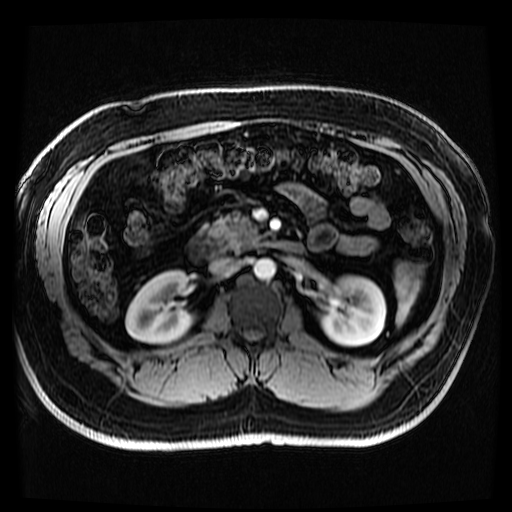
Picture 1: Axial slice of a post-contrast fat-suppressed T1-weighted MRI.
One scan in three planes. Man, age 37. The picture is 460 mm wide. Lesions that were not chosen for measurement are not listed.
- Mass in the head of the pancreas: 32 × 17 mm
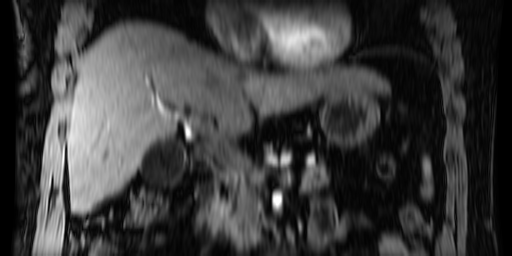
Picture 2: Coronal reformat of a post-contrast fat-suppressed T1-weighted MRI.
- Mass in the head of the pancreas: 36 mm in long axis
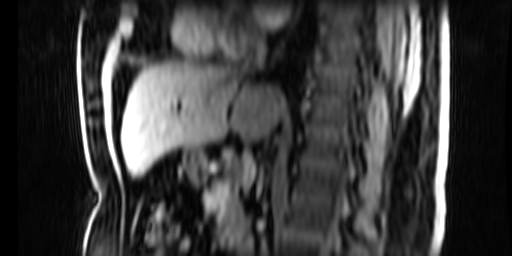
Picture 3: Sagittal reformat of a post-contrast fat-suppressed T1-weighted MRI.
- Mass in the head of the pancreas: 36 mm in long axis
Over the whole scan the mass in the head of the pancreas measures 32 × 19 mm across and 32 mm from top to bottom, about 10 mL.
Pathology of the mass in the head of the pancreas: ductal adenocarcinoma of the pancreas.